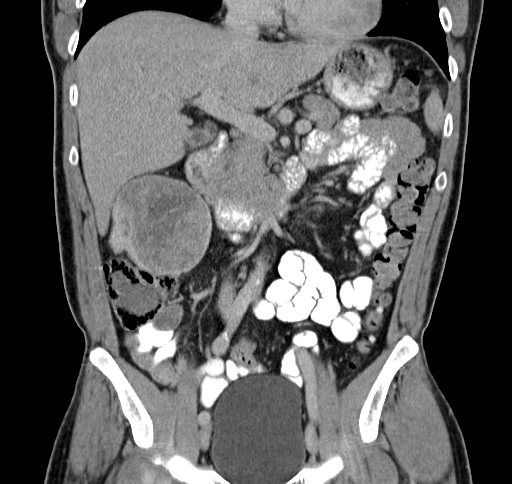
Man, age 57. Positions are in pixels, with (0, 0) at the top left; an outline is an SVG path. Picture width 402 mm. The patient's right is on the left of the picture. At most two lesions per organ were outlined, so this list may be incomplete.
- Tumor in the right kidney: 85 × 71 mm, averaging 55 HU; outline M150 174L174 178L186 183L204 200L210 215L209 235L201 258L188 272L155 274L136 264L129 250L127 225L112 212L116 196L126 183Z
Tissue diagnosis of the tumor in the right kidney: renal cell carcinoma of the clear cell type.
Contrast-enhanced CT (delayed phase), coronal reformat, soft-tissue window (W 350, L 50).